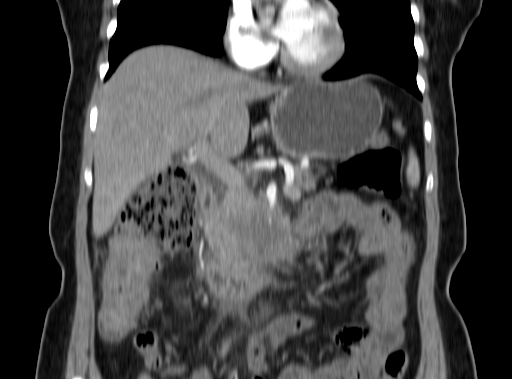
Coronal reformat of a contrast-enhanced CT, soft-tissue window (W 350, L 50).
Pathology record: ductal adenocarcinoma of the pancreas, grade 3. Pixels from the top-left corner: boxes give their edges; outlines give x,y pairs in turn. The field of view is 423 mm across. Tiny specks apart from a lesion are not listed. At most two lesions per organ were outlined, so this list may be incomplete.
Lesions selected for measurement: The picture shows a pancreatic head mass, 7.2 × 5.3 cm, mean 55 HU; outline (217,203,280,204,274,205,281,206,290,217,289,233,283,253,286,254,275,261,245,266,223,264,215,256,216,251,204,229,218,213,215,208). The picture shows the edge of the mesenteric lymph node, 0.8 × 0.6 cm; box (left=249, top=175, right=258, bottom=181).